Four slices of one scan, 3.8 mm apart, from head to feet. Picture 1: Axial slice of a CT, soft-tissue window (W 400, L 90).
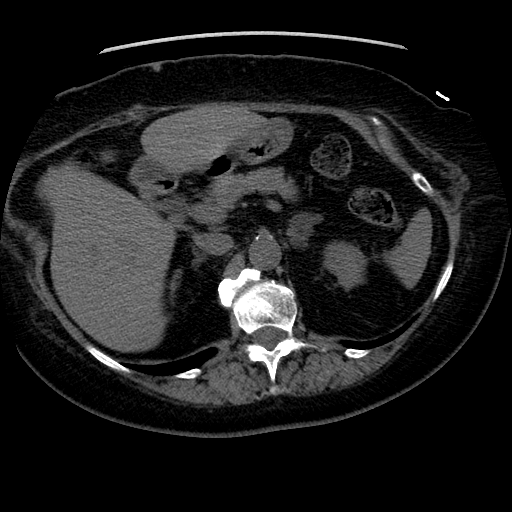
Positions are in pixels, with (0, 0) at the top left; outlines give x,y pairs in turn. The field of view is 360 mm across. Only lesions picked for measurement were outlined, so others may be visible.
Selected for measurement:
- Mass in the left adrenal gland: 3.1 cm in long axis; outline (299,212,316,212,322,215,322,219,320,222,315,224,313,228,314,233,308,238,306,248,302,250,293,249,289,244,286,231,294,214)
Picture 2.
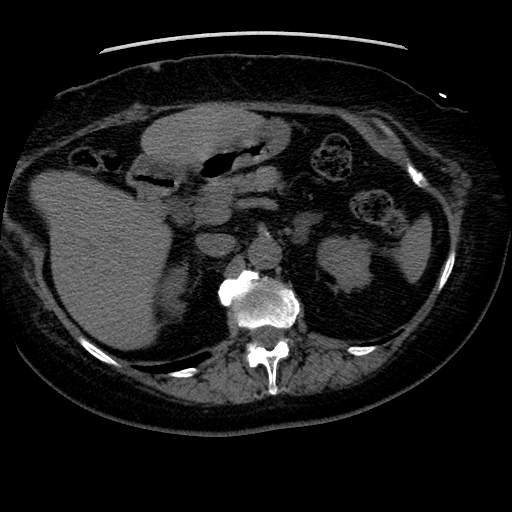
- Mass in the left adrenal gland: 2.9 × 1.4 cm; outline (305,210,315,210,321,212,322,220,310,226,309,239,307,243,293,243,292,237,295,230,294,217)
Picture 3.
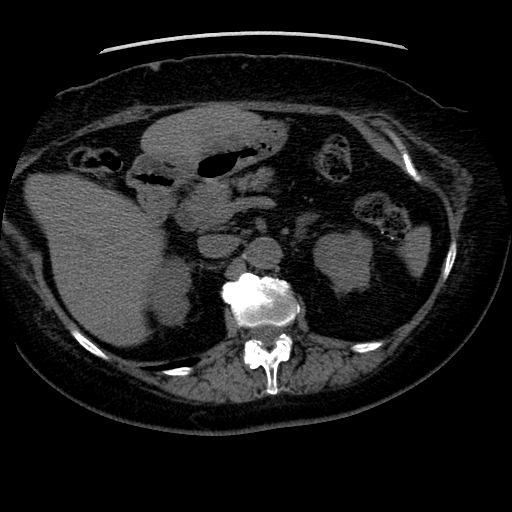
- Mass in the left adrenal gland: 2.5 × 1.2 cm; outline (308,211,313,211,319,214,319,220,311,222,309,225,308,234,305,239,302,241,295,241,294,237,294,232,296,227,296,221,298,215)
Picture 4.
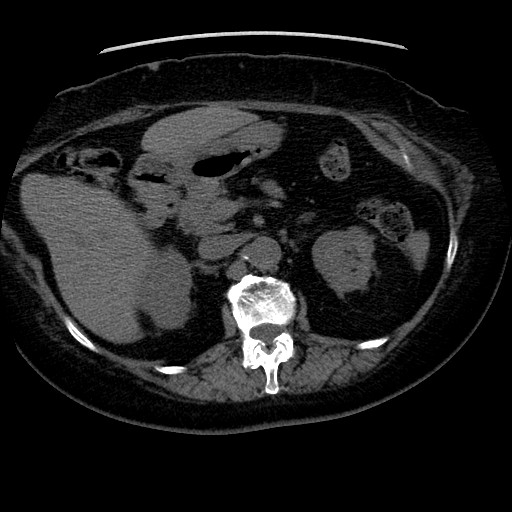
| Finding | Details | Position |
|---|---|---|
| Edge of the mass in the left adrenal gland | 1.3 × 0.9 cm | outline (313,212,314,218,311,223,302,223,297,219,298,215,303,213) |
| Edge of the lesion in the left kidney | 1.4 cm in long axis | outline (362,237,372,238,374,244,374,251,365,254,358,252,356,249,357,241) |